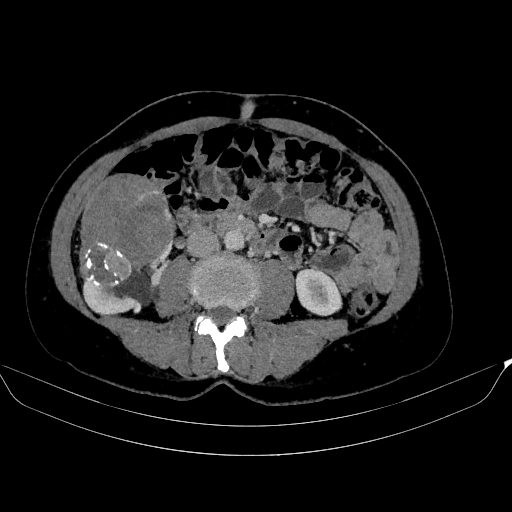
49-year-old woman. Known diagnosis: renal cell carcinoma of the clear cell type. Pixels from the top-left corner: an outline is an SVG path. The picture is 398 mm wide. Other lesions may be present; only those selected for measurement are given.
The picture shows a right renal lesion, 44 × 30 mm; outline M96 242L117 251L129 262L131 269L130 274L125 281L112 286H101L86 279L83 276L80 266L81 248L86 244Z. The picture shows a right renal mass, 74 mm in long axis; outline M131 174L148 180L159 188L167 202L174 223V233L160 255L149 263L136 265L118 249L83 237L82 218L87 201L100 182L111 176Z.
Axial slice of a venous-phase CT, soft-tissue window.